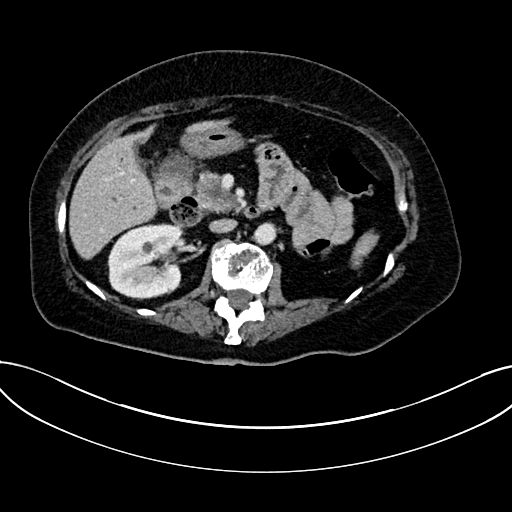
Axial slice of a contrast-enhanced CT, soft-tissue window.
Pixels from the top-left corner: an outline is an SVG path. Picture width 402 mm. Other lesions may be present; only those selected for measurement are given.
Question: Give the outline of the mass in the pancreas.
Answer: Outline M215 177L220 179L221 186L227 193L226 200L224 203L212 205L206 203L201 199L200 190L206 178Z, 24 mm in long axis.